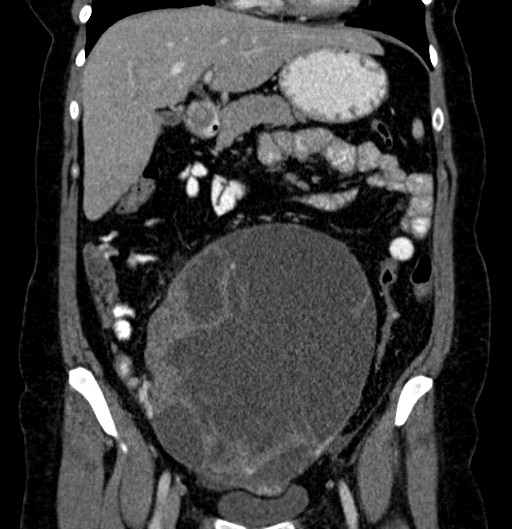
TECHNIQUE: Coronal reformat of a contrast-enhanced CT (venous phase), soft-tissue window (W 450, L 110).
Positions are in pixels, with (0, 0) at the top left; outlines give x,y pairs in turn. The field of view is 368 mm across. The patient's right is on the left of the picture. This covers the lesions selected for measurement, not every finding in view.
FINDINGS: The uterus (wall and tumor together) is seen (202 × 160 mm, mean 25 HU); outline (264,224,308,227,309,230,326,234,326,236,343,245,364,271,371,291,377,322,372,357,356,403,322,453,309,466,308,471,297,478,289,480,281,487,283,492,278,495,259,495,252,489,208,488,192,469,185,467,172,458,171,455,162,447,148,415,151,412,147,410,144,402,141,401,150,396,148,394,154,391,152,372,146,358,147,332,149,320,155,309,159,308,157,307,160,299,170,290,180,270,212,242,218,241,220,238,235,231,247,230,244,227,256,227).
IMPRESSION: Pathology of the tumor in the uterus: endometrial carcinoma, endometrioid type.